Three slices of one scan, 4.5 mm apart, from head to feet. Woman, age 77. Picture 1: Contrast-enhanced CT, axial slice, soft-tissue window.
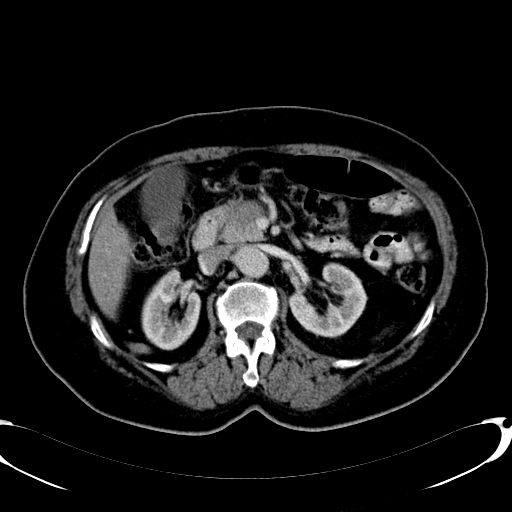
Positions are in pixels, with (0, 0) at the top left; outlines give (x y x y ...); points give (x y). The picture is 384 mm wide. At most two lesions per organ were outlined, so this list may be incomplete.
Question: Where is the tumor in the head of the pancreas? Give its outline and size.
Answer: Outline (229 200 253 201 263 209 263 214 253 217 245 226 232 225 225 218 226 206), 3.0 cm in long axis.
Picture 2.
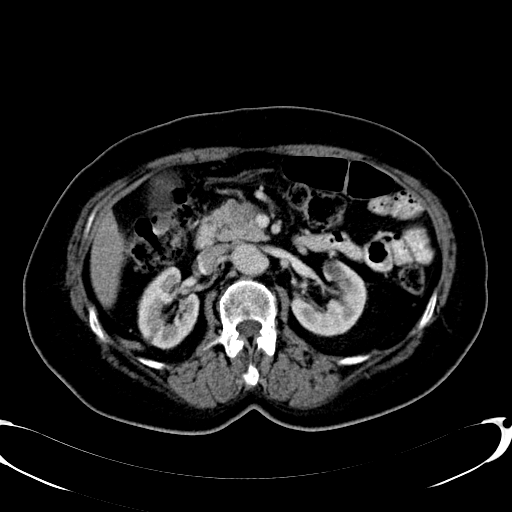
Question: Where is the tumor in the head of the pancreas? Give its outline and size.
Answer: Outline (229 200 233 200 240 205 242 203 248 202 257 207 258 213 249 223 244 225 239 225 234 221 229 219 227 215 228 201), 2.5 cm in long axis.
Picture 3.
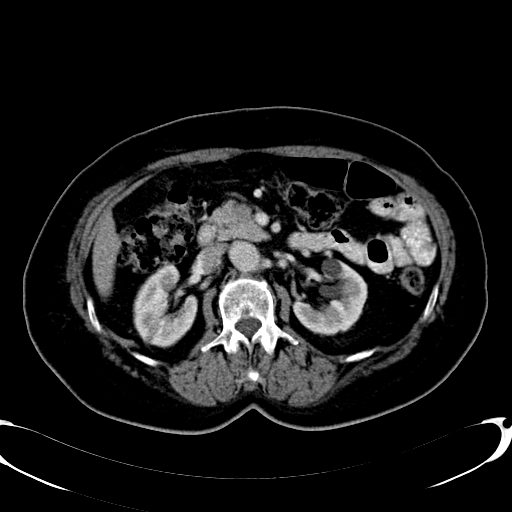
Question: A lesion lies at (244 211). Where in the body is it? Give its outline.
Answer: Edge of the tumor in the head of the pancreas, 1.7 cm in long axis; outline (233 203 237 203 247 205 250 213 250 217 248 220 243 221 234 221 232 218 231 214 231 205).
The tumor in the head of the pancreas proved to be ductal adenocarcinoma of the pancreas.